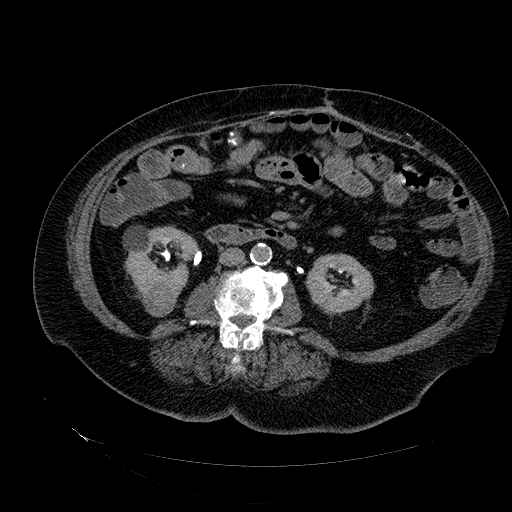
Contrast-enhanced CT (delayed phase), axial slice, soft-tissue window (W 400, L 90), mean of 5 thin slices.
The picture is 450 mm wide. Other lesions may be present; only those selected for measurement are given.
Measured lesion:
- Right renal mass: 32 × 28 mm
Pathology of the right renal mass: clear cell renal cell carcinoma.